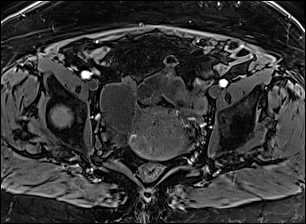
Picture 1: Post-contrast fat-suppressed T1-weighted MRI, axial slice.
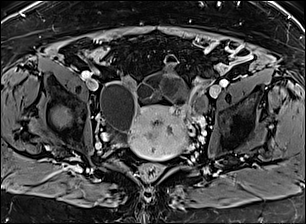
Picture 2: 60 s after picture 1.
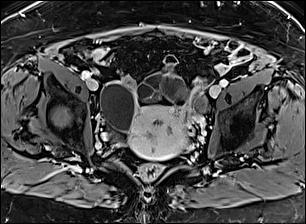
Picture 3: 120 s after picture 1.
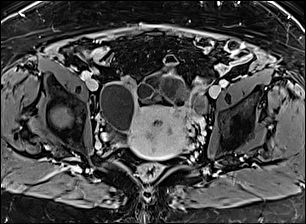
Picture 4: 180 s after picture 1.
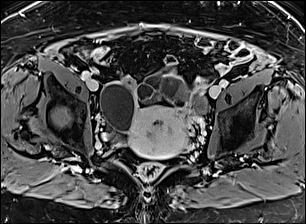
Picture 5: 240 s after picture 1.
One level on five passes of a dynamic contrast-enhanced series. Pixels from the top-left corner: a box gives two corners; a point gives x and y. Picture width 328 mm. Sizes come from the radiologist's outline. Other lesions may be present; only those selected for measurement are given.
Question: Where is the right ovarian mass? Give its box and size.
Answer: Box x1=100 y1=76 x2=136 y2=133, 62 × 38 mm.
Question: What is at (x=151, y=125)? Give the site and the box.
Answer: Uterine tumor, 49 × 42 mm; box x1=141 y1=110 x2=181 y2=154.
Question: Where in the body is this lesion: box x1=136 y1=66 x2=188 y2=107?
Answer: Left ovarian lesion (part 1 of 2), 56 × 40 mm.
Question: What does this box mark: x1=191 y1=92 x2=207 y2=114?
Answer: Left ovarian lesion (part 2 of 2), 26 mm in long axis.
The uterine tumor proved to be endometrioid adenocarcinoma of the endometrium.